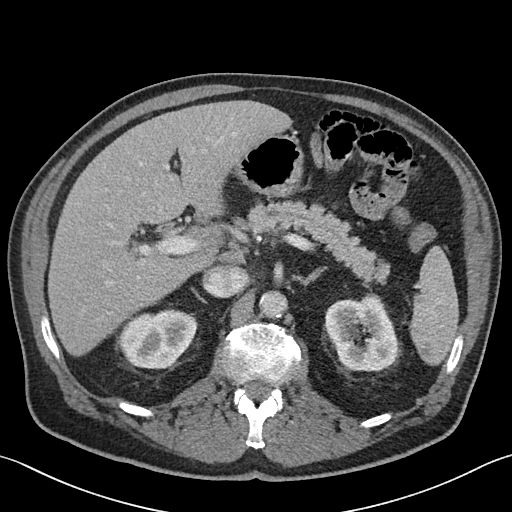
Axial slice of a CT, soft-tissue window (W 400, L 40).
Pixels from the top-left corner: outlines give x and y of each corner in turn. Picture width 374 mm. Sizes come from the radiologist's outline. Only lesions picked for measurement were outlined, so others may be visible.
Selected for measurement: Peripancreatic lymph node: 1.1 cm in short axis, averaging 60 HU; <outline>238 252 245 257 246 263 241 267 237 267 217 260 219 259 221 253</outline>.